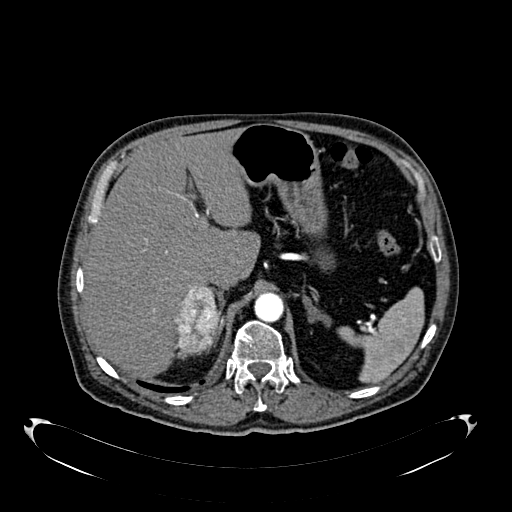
Picture 1: Axial slice of a contrast-enhanced CT (arterial phase), soft-tissue window (W 350, L 50), mean of 3 thin slices. 449 mm wide.
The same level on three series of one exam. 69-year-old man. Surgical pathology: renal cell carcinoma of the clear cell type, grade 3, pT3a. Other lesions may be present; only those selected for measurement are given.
FINDINGS: A right renal mass is seen (6.2 × 4.0 cm, mean 105 HU).
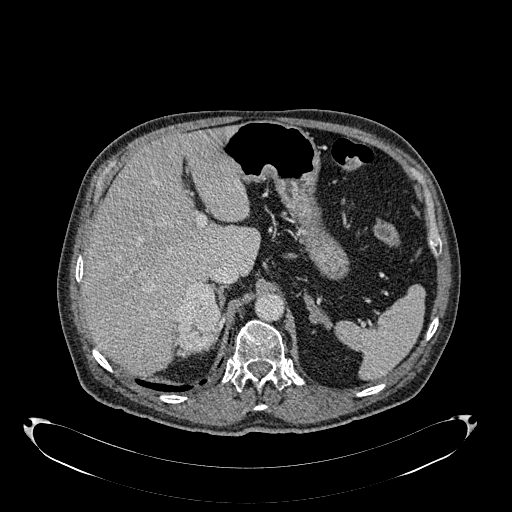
Picture 2: Venous-phase CT, axial slice, soft-tissue window (W 400, L 40). 449 mm wide.
FINDINGS: A right renal mass is seen (6.0 × 4.0 cm, mean 110 HU).
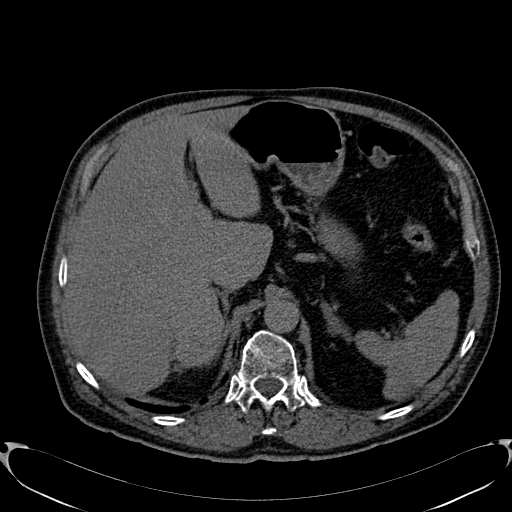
Picture 3: Axial slice of a delayed-phase CT, soft-tissue window (W 450, L 110), mean of 3 thin slices. 390 mm wide.
FINDINGS: Right renal mass: 6.2 × 4.1 cm, mean 65 HU.
Mean attenuation of the right renal mass: 105 HU on picture 1 (arterial phase), 110 HU on picture 2 (venous phase) and 65 HU on picture 3 (delayed phase).